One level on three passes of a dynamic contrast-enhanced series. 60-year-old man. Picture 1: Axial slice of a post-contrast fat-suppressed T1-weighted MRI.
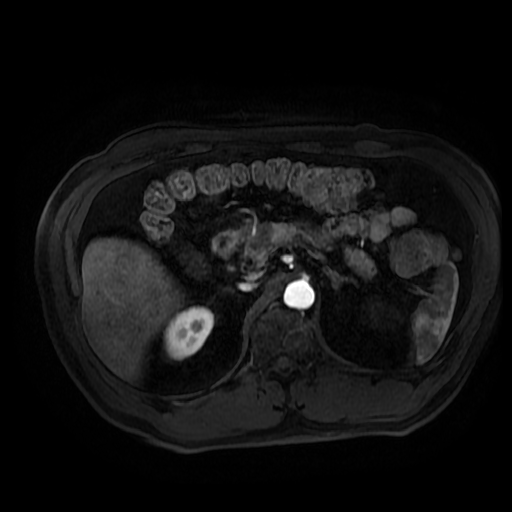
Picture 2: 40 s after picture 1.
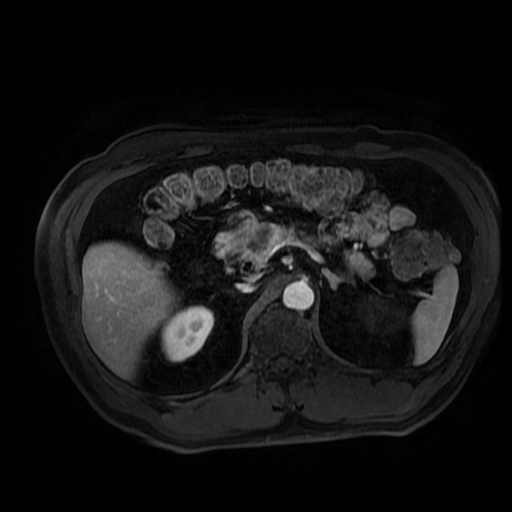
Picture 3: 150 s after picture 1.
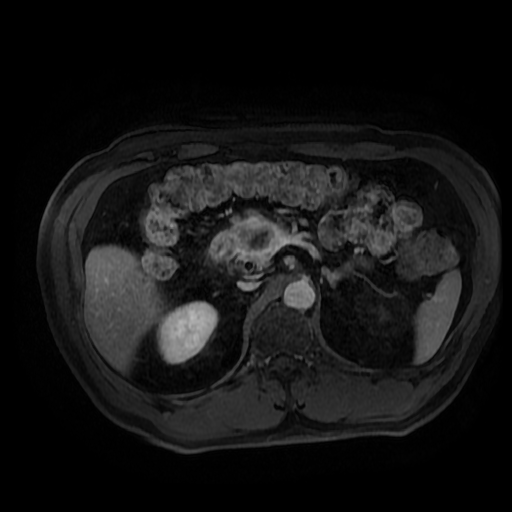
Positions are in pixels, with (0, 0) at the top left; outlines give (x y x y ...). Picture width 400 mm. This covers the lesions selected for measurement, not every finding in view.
A tumor in the head of the pancreas is seen (3.9 × 3.0 cm); outline (246 219 259 219 269 222 278 229 278 242 265 256 245 256 236 249 233 242 231 230 233 225).
The tumor in the head of the pancreas proved to be ductal adenocarcinoma of the pancreas.